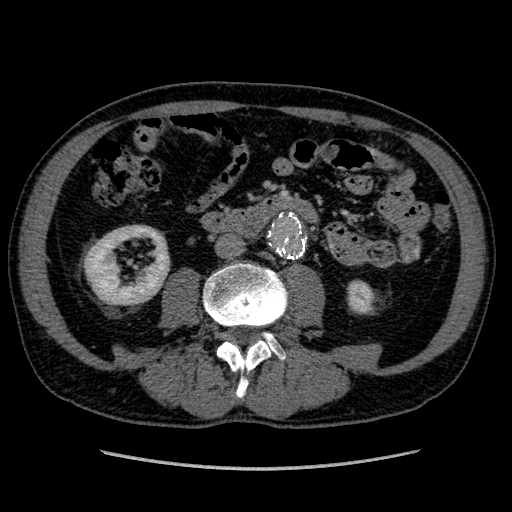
Picture 1: Axial slice of a CT, soft-tissue window (W 450, L 110).
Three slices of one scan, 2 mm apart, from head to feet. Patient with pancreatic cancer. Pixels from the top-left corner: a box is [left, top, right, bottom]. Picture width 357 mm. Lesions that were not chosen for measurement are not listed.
- Lesion in the right kidney: 11 × 9 mm, mean 15 HU; box [106, 307, 120, 318]
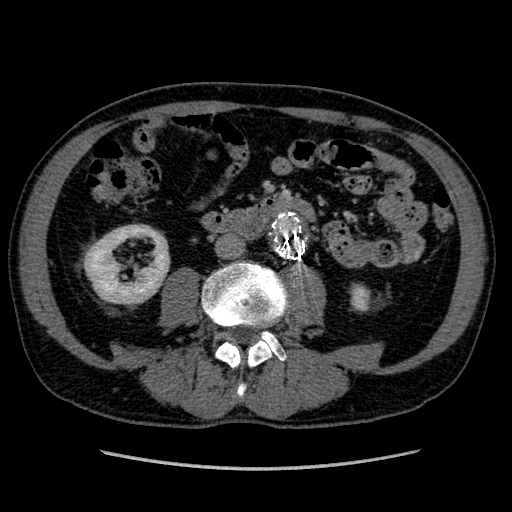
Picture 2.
- Lesion in the right kidney: 10 mm in long axis, about 15 HU; box [106, 307, 119, 316]
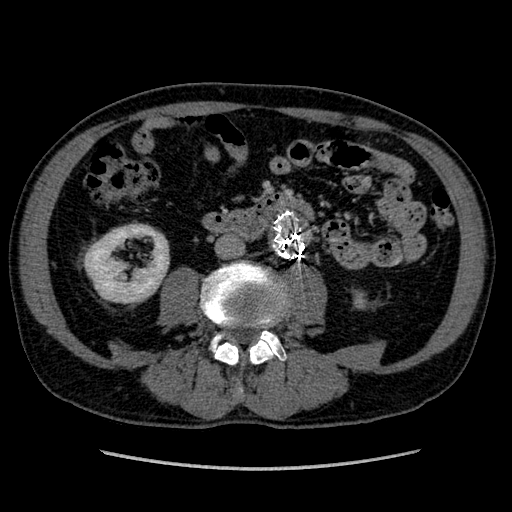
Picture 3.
- Outer part of the lesion in the right kidney: 5 × 4 mm; box [110, 307, 116, 312]